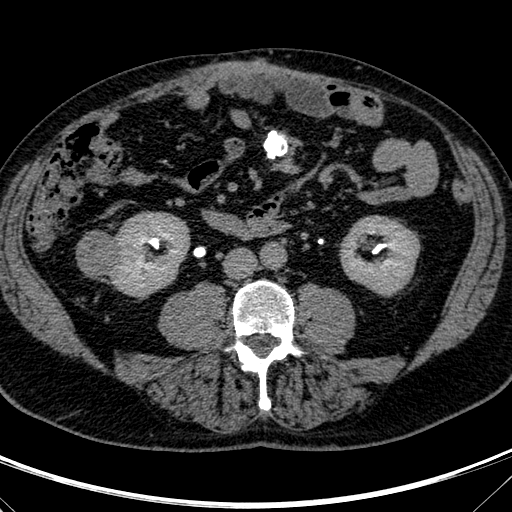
TECHNIQUE: Delayed-phase CT, axial slice, soft-tissue window (W 360, L 60).
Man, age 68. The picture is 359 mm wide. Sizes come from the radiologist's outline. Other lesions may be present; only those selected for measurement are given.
FINDINGS: The picture shows a tumor in the right kidney, 3.5 × 3.3 cm, averaging 45 HU.
IMPRESSION: Pathology of the tumor in the right kidney: renal cell carcinoma of the clear cell type.